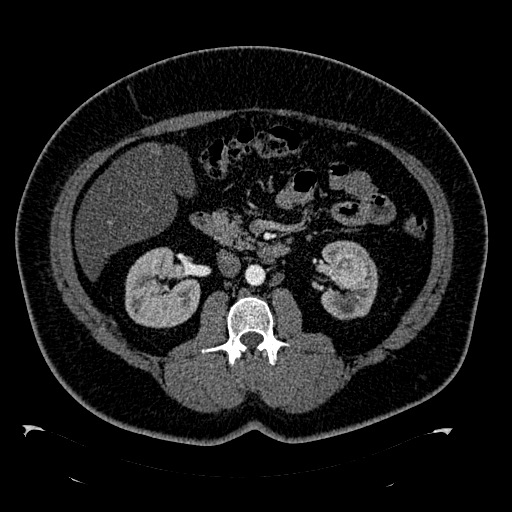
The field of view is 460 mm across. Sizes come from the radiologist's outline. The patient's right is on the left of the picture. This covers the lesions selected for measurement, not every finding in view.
FINDINGS: The picture shows a mass in the left kidney, 3.4 × 3.2 cm.
IMPRESSION: Tissue diagnosis of the mass in the left kidney: renal cell carcinoma of the clear cell type.
Contrast-enhanced CT, axial slice, soft-tissue window (W 400, L 90), mean of 3 thin slices.